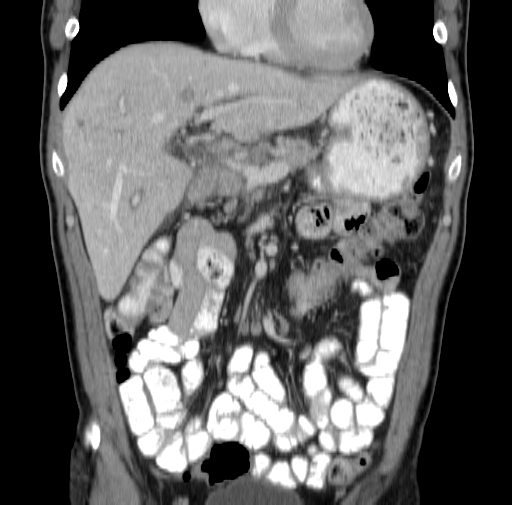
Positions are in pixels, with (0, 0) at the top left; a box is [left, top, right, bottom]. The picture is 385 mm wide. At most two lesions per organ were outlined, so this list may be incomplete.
Retroperitoneal lymph node: 8 mm in short axis; box [224, 196, 236, 212].
Coronal reformat of a contrast-enhanced CT, soft-tissue window (W 360, L 60).